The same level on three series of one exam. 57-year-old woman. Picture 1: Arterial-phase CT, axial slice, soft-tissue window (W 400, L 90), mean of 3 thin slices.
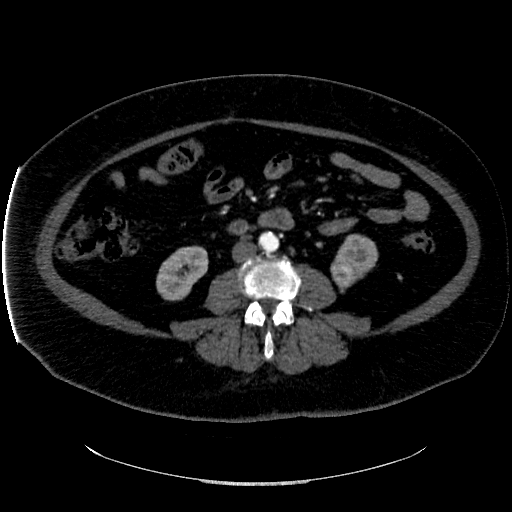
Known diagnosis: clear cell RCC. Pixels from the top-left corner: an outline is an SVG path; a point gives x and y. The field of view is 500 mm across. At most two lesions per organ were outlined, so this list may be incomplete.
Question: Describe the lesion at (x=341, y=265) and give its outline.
Answer: Left renal mass, 34 mm in long axis, about 95 HU; outline M336 260H343L347 262L351 267L355 269L356 274L355 279L351 285L346 288L343 293L340 292L339 286L334 280L332 275L331 266L333 261Z.
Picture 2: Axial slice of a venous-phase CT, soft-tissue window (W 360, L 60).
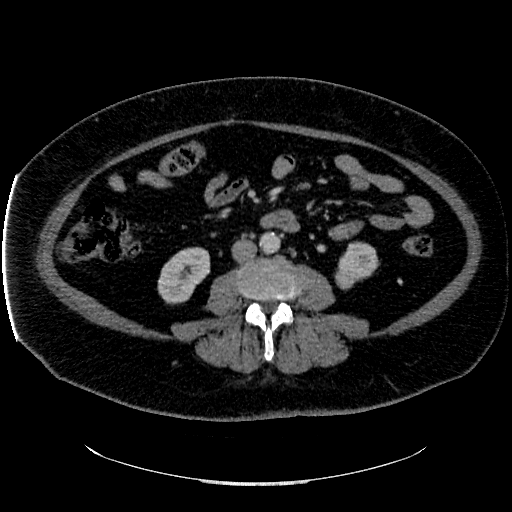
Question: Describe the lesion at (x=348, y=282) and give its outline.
Answer: Left renal mass, 21 × 20 mm, mean 75 HU; outline M340 270H350L354 274L353 285L346 289L339 287L336 283V273Z.
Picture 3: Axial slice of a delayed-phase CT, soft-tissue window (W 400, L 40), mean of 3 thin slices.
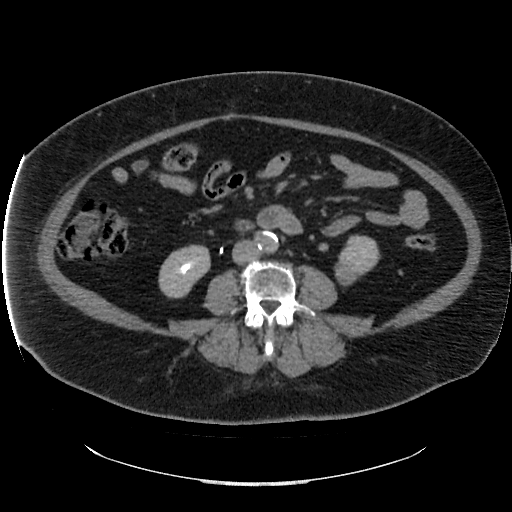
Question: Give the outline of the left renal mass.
Answer: Outline M343 260L349 261L354 264L358 270V274L355 279L345 286L340 284L337 279L334 270L335 264Z, 26 × 24 mm, averaging 35 HU.
The left renal mass measures 95 HU on picture 1 (arterial phase), 75 HU on picture 2 (venous phase) and 35 HU on picture 3 (delayed phase).